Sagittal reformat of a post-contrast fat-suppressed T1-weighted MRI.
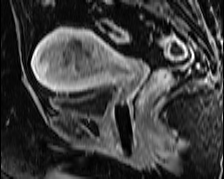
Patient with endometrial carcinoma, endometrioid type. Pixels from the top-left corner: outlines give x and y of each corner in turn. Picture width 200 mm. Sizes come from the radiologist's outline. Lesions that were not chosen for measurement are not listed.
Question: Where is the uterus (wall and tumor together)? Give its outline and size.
Answer: <outline>57 27 80 27 92 29 109 46 123 55 138 60 139 74 129 80 108 82 76 93 57 93 41 84 31 64 34 51 44 36</outline>, 9.8 cm in long axis.